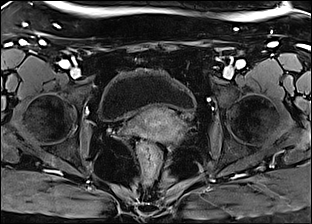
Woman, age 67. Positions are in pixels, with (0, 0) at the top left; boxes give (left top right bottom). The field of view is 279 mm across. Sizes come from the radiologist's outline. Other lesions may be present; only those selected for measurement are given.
FINDINGS: The edge of the uterus is seen (29 mm in long axis); box (143 109 173 132).
Axial slice of a post-contrast fat-suppressed T1-weighted MRI.